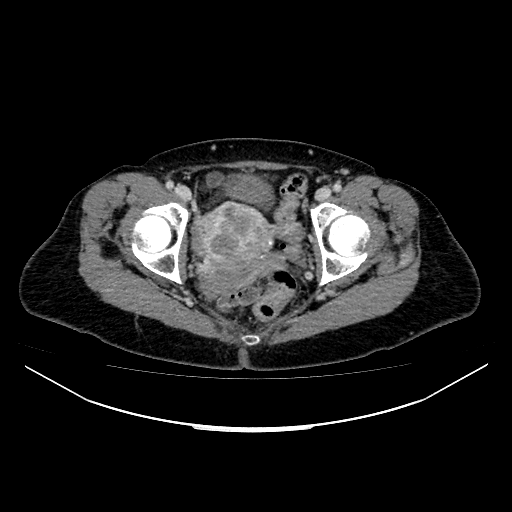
Picture 1: Contrast-enhanced CT (venous phase), axial slice, soft-tissue window (W 350, L 50), mean of 3 thin slices.
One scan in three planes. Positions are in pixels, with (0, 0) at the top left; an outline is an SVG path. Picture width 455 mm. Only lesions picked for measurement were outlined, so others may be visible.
- Uterus (wall and tumor together): 70 × 57 mm, about 85 HU; outline M229 200L259 210L265 217L270 229V242L265 252L213 271L206 269L204 264L206 251L202 239L204 230L202 223L206 212Z
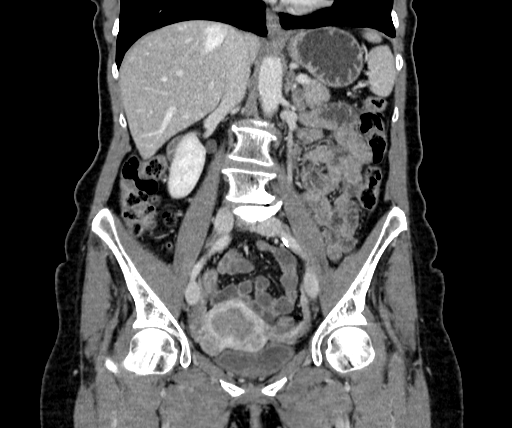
Picture 2: Coronal reformat of a contrast-enhanced CT (venous phase), soft-tissue window (W 350, L 50).
- Uterus (wall and tumor together): 67 × 46 mm, averaging 85 HU; outline M238 299L260 316L269 336L260 350L246 351L227 347L217 356H212L201 349L195 340L204 334L198 329L204 314L215 305Z
- Retroperitoneal lymph node: 23 × 12 mm, mean 65 HU; outline M292 88H298L301 91L300 94L303 96V103L301 108L304 110L296 108L292 103L290 96Z
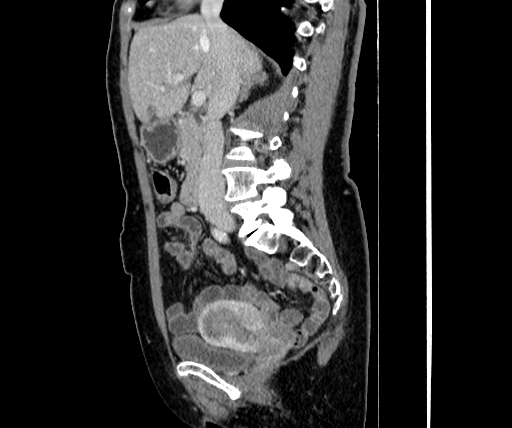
Picture 3: Sagittal reformat of a contrast-enhanced CT (venous phase), soft-tissue window (W 350, L 50).
- Uterus (wall and tumor together): 64 × 44 mm, about 85 HU; outline M219 300L253 304L262 314L263 331L268 334L259 339L258 351L250 352L235 350L206 342L200 335L198 326L200 314L205 306Z
- Whole right adrenal gland: 31 mm in long axis, averaging 50 HU; outline M254 78H262L256 84L257 86L251 90L245 102L236 101L240 94L241 87Z
In three dimensions the uterus (wall and tumor together) is 70 × 57 × 51 mm (long axis, short axis, height), with a volume near 89 mL.
Pathology of the tumor in the uterus: endometrial carcinoma, endometrioid type.